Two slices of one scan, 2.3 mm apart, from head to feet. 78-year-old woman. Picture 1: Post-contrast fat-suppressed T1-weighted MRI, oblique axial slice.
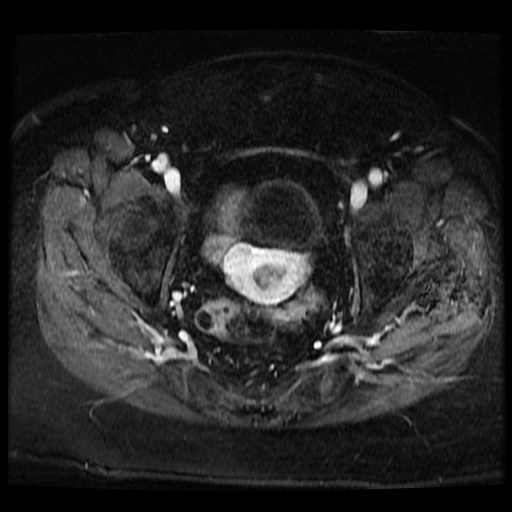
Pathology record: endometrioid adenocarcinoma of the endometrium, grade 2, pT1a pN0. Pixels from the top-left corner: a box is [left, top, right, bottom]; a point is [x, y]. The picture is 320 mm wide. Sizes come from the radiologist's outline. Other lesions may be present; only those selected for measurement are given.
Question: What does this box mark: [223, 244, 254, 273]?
Answer: Outlined region in the uterus, 23 × 16 mm.
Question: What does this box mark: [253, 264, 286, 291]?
Answer: Tumor in the uterus, 22 mm in long axis.
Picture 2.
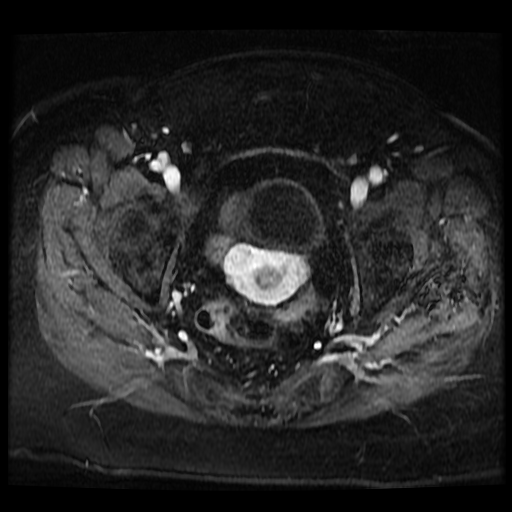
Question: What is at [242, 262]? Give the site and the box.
Answer: Outlined region in the uterus, 23 × 17 mm; box [224, 244, 255, 273].
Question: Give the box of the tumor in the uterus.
Answer: Box [253, 264, 286, 290], 22 × 16 mm.